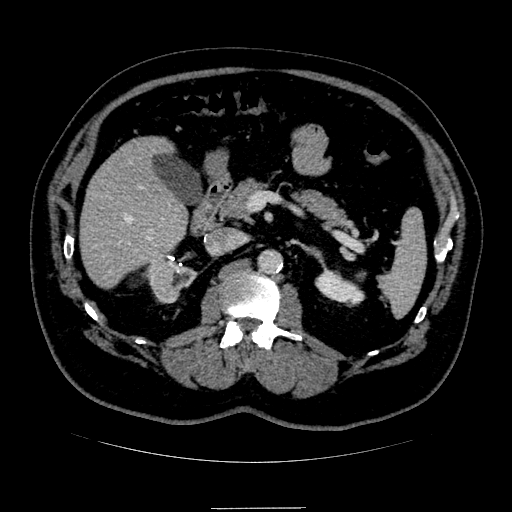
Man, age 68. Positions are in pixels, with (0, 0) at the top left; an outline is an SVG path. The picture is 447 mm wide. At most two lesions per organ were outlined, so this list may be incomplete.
- Outer part of the right renal mass: 20 × 12 mm; outline M136 272H141L146 275L145 280L137 286L129 287L126 285V280L131 274Z
- Region outlined for the tumor in the right kidney: outline M157 262L168 263L173 268L172 295L169 297L161 296L151 284L150 270Z
The tumor in the right kidney proved to be clear cell RCC.
Contrast-enhanced CT, axial slice, soft-tissue window.